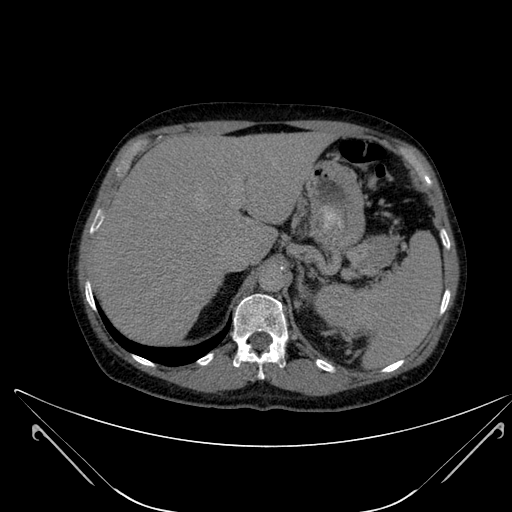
Picture 1: Axial slice of a contrast-enhanced CT (delayed phase), soft-tissue window (W 400, L 90), mean of 3 thin slices.
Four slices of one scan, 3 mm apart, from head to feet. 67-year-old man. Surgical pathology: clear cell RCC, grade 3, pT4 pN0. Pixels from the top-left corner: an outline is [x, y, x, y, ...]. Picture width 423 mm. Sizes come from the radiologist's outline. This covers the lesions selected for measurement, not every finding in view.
The picture shows the edge of the mass in the left kidney, 38 × 24 mm; outline [376, 284, 380, 285, 383, 289, 383, 304, 381, 312, 372, 326, 368, 328, 364, 327, 357, 320, 357, 293, 361, 288].
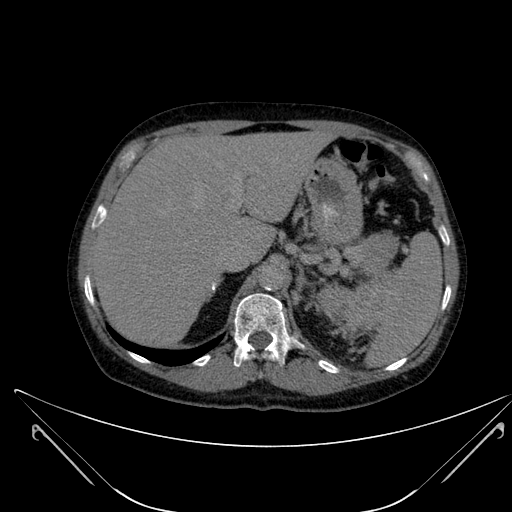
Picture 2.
The outer part of the mass in the left kidney is seen (62 mm in long axis); outline [374, 266, 385, 266, 393, 279, 392, 297, 387, 312, 372, 328, 350, 332, 345, 326, 345, 315, 351, 293, 370, 276].
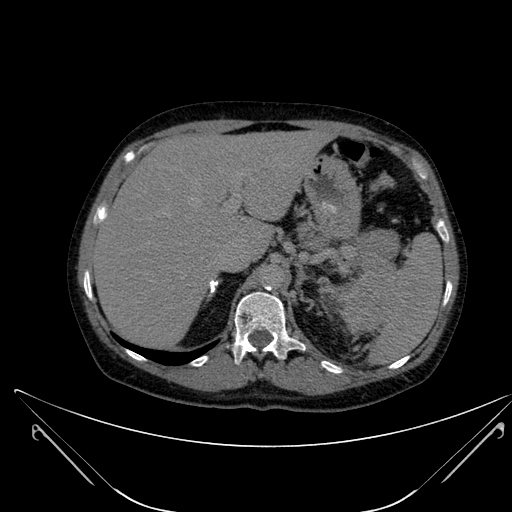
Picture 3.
Edge of the mass in the left kidney: 69 × 50 mm; outline [365, 255, 383, 256, 392, 262, 401, 283, 399, 303, 395, 312, 383, 324, 363, 333, 352, 333, 341, 315, 338, 290, 346, 282, 360, 277].
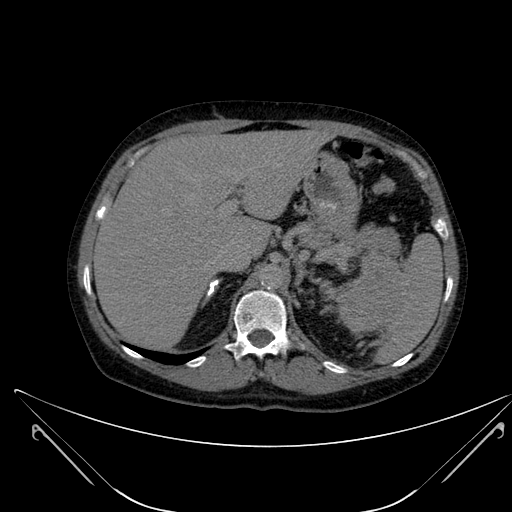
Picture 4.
Mass in the left kidney: 71 mm in long axis; outline [367, 252, 383, 253, 399, 264, 406, 277, 406, 304, 400, 317, 371, 331, 352, 332, 338, 313, 337, 292, 341, 285, 357, 276, 361, 261].